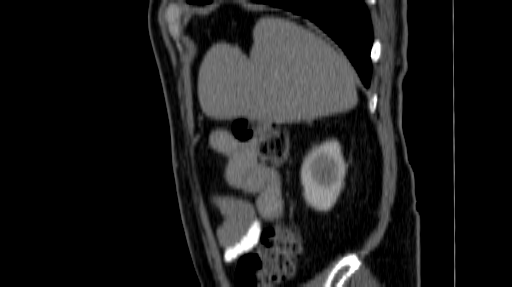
TECHNIQUE: Sagittal reformat of a contrast-enhanced CT (delayed phase), soft-tissue window.
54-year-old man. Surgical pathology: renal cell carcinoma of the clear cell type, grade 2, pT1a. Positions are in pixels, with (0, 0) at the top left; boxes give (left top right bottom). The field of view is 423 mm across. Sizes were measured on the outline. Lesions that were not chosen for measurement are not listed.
FINDINGS: Mass in the left kidney: 3.1 × 2.4 cm; box (307 153 338 188).